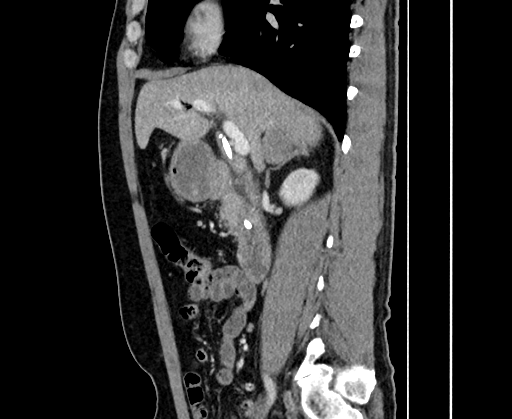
Sagittal reformat of a contrast-enhanced CT, soft-tissue window (W 350, L 50).
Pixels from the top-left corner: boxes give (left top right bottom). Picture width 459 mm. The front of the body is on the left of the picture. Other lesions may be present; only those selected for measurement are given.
- Right adrenal mass: 3.4 × 3.1 cm, averaging 55 HU; box (259 127 293 163)